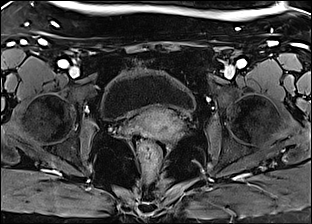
Post-contrast fat-suppressed T1-weighted MRI, axial slice.
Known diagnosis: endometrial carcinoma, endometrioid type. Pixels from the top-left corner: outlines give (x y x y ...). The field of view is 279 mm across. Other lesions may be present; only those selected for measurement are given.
- Outer part of the uterus: 30 mm in long axis; outline (151 108 161 108 166 110 172 119 172 130 167 133 161 133 151 131 145 128 142 121 142 116 144 112)